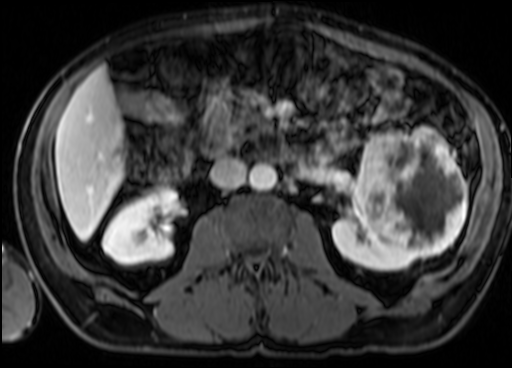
Picture 1: Axial slice of a post-contrast fat-suppressed T1-weighted MRI. 380 mm wide.
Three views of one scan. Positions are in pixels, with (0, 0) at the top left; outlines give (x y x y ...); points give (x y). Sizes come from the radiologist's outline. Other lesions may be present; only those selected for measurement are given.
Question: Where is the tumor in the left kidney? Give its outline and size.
Answer: Outline (425 126 442 136 462 174 467 191 465 218 454 241 440 253 421 257 396 254 381 248 372 241 355 212 352 197 363 151 371 136 381 133 408 135 415 128), 101 × 84 mm.
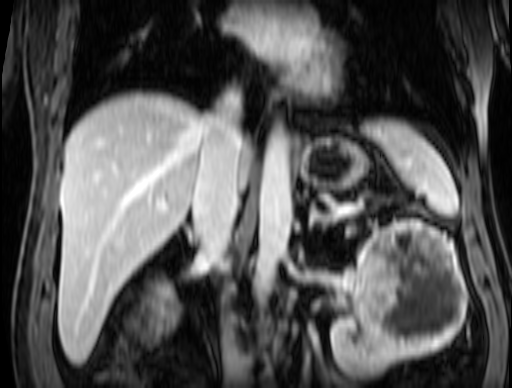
Picture 2: Coronal reformat of a post-contrast fat-suppressed T1-weighted MRI. 380 mm wide.
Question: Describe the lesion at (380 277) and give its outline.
Answer: Tumor in the left kidney, 107 mm in long axis; outline (396 218 422 219 452 239 466 292 463 322 454 338 441 350 421 359 402 359 380 350 366 334 356 309 354 296 359 255 373 227 387 225).
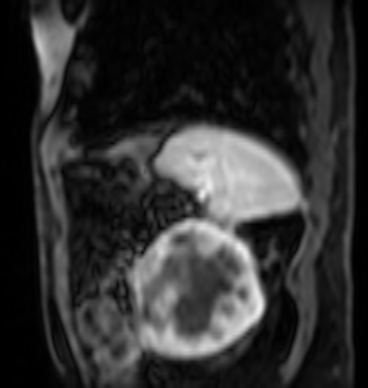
Picture 3: Post-contrast fat-suppressed T1-weighted MRI, sagittal reformat. 273 mm wide.
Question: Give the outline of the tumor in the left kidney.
Answer: Outline (184 218 203 218 218 223 227 233 240 239 247 247 254 268 256 294 248 319 234 338 219 350 195 359 169 359 154 351 140 337 136 304 127 277 135 259 141 257 154 240 170 226), 108 mm in long axis.
In three dimensions the tumor in the left kidney is 101 × 84 mm across and 105 mm from top to bottom, with a volume near 460 mL.
Tissue diagnosis of the tumor in the left kidney: renal cell carcinoma of the clear cell type.